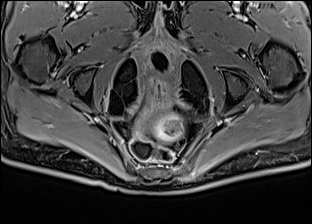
Oblique axial slice of a post-contrast fat-suppressed T1-weighted MRI.
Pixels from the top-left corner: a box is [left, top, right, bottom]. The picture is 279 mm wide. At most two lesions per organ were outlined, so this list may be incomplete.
The edge of the uterus is seen (28 mm in long axis); box [155, 115, 184, 142].